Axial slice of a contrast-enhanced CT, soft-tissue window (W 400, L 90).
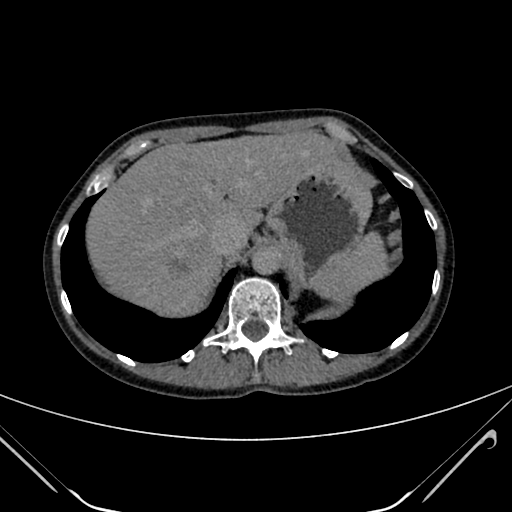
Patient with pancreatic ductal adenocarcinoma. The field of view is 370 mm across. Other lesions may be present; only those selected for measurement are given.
Measured lesion:
- Hepatic lesion: 16 × 14 mm, averaging 50 HU